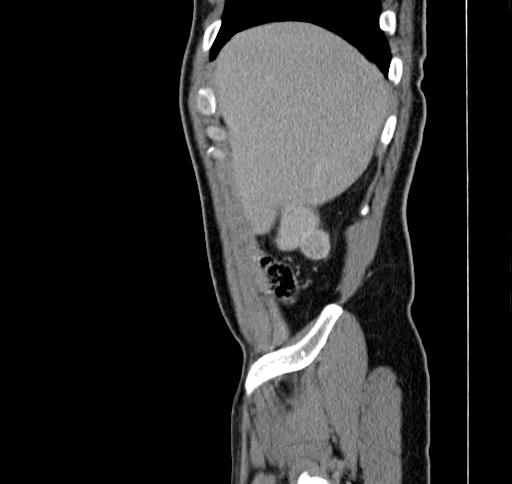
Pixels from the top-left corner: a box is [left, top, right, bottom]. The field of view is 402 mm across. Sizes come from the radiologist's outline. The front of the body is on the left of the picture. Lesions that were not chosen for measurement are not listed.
FINDINGS:
1. Outer part of the mass in the right kidney: 2.5 × 1.2 cm; box [281, 204, 312, 219].
2. The picture shows the outlined region in the right kidney, box [301, 229, 329, 259].
Contrast-enhanced CT (delayed phase), sagittal reformat, soft-tissue window (W 350, L 50).